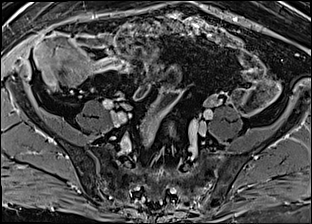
Axial slice of a post-contrast fat-suppressed T1-weighted MRI.
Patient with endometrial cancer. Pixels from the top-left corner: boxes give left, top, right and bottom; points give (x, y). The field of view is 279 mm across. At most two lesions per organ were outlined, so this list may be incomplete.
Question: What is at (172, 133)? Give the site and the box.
Answer: Outer part of the uterus, 1.7 × 0.8 cm; <box>167 121 177 138</box>.